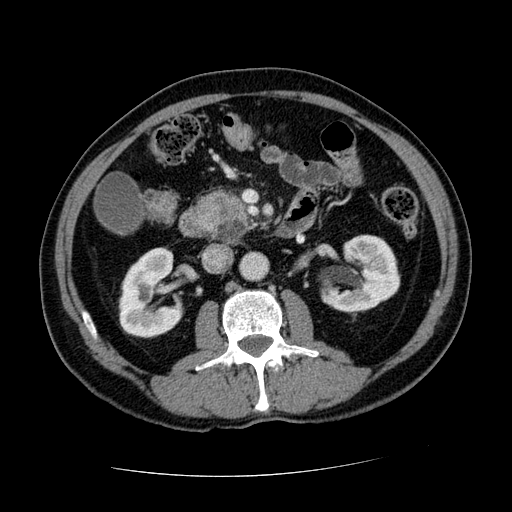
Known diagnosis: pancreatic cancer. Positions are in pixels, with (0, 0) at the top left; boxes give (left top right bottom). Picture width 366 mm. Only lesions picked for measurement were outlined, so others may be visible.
- Region outlined for the tumor in the pancreas: 3.9 × 3.3 cm, mean 70 HU; box (194 190 245 237)
CT, axial slice, soft-tissue window (W 360, L 60).